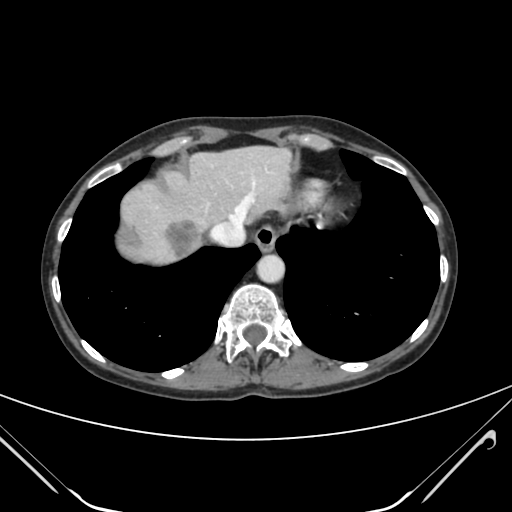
Axial slice of a contrast-enhanced CT, soft-tissue window (W 400, L 50).
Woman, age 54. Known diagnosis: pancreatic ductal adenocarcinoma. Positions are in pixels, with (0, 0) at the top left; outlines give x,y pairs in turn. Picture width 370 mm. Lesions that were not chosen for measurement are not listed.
A hepatic mass is seen (29 × 28 mm); outline (192,220,201,229,202,236,200,244,192,253,186,256,177,256,170,252,167,245,165,235,166,227,173,221).